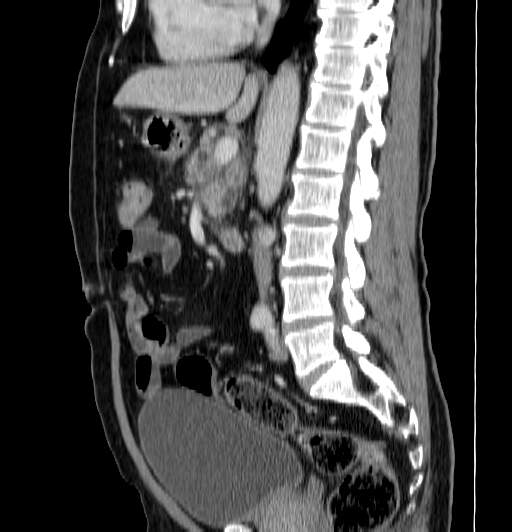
CT, sagittal reformat, soft-tissue window.
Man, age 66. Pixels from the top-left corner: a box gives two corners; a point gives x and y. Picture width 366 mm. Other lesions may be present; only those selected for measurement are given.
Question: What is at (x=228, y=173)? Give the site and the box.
Answer: Region outlined for the tumor in the pancreas, 52 mm in long axis; box x1=191 y1=158 x2=245 y2=223.